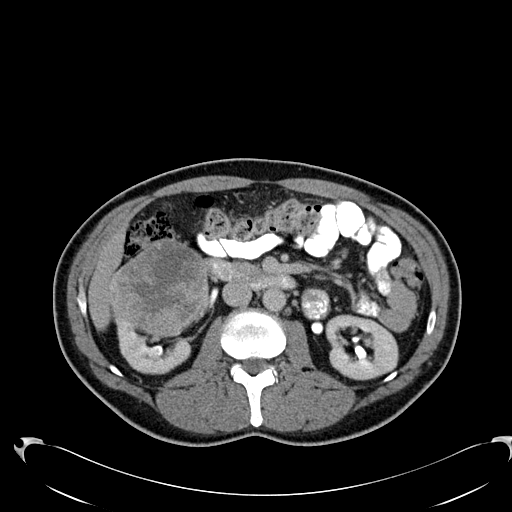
Picture 1: Contrast-enhanced CT (delayed phase), axial slice, soft-tissue window (W 350, L 50), mean of 3 thin slices.
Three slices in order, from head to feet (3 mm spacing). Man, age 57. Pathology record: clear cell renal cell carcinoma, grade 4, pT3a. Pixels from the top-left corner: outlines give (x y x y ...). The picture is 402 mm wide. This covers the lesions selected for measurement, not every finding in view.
- Mass in the right kidney: 81 mm in long axis, averaging 50 HU; outline (171 240 188 247 201 258 205 270 208 301 205 309 177 333 156 335 115 313 109 297 109 286 114 272 141 251 158 242)
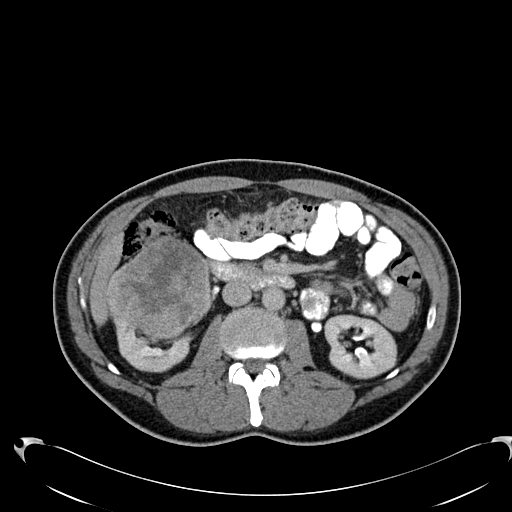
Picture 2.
- Mass in the right kidney: 84 × 71 mm, about 55 HU; outline (172 239 189 245 204 259 210 299 206 311 176 336 165 338 147 334 113 315 108 305 107 290 112 274 143 248 157 241)
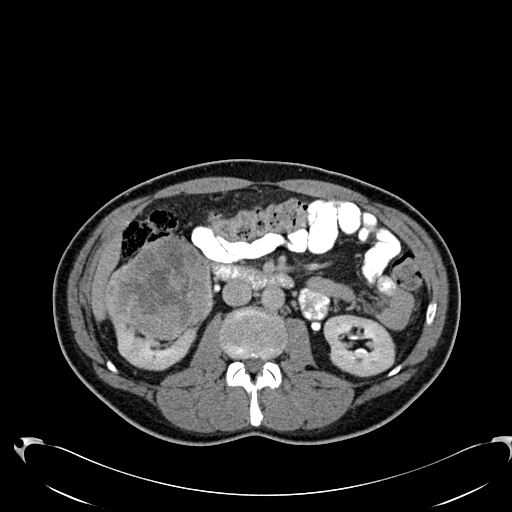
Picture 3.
- Mass in the right kidney: 87 × 73 mm, mean 55 HU; outline (164 238 185 241 203 256 208 267 211 304 207 315 170 339 146 335 110 315 104 295 114 271 131 260 145 245)